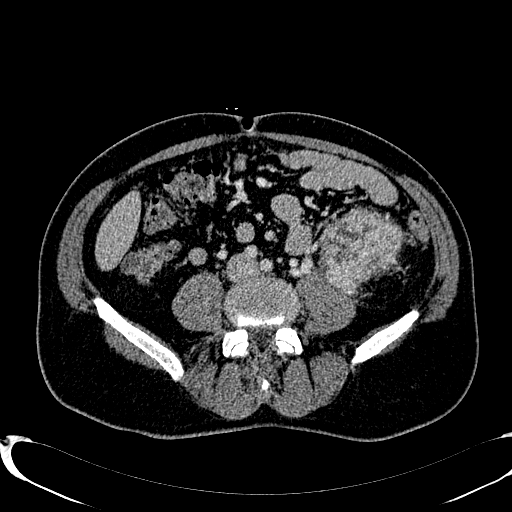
Picture 1: Axial slice of a venous-phase CT, soft-tissue window (W 300, L 70).
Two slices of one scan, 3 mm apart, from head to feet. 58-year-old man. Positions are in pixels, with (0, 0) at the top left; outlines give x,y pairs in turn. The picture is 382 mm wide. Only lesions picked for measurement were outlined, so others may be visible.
- Outlined region in the left kidney: 68 × 54 mm, averaging 85 HU; outline (361,207,392,218,401,231,402,246,394,267,365,281,353,293,349,293,337,290,324,277,320,259,322,235,325,227,352,209)
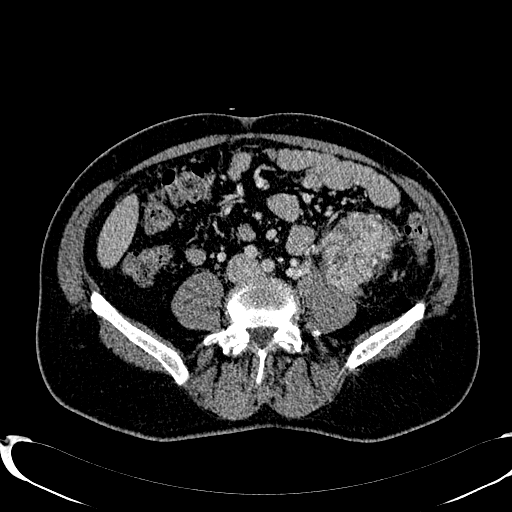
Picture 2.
- Outlined region in the left kidney: 63 mm in long axis, averaging 90 HU; outline (357,212,375,216,388,224,393,236,393,248,389,259,379,273,362,283,355,292,347,293,337,290,324,276,321,260,321,239,340,219,349,214)
Pathology of the tumor in the left kidney: clear cell RCC.